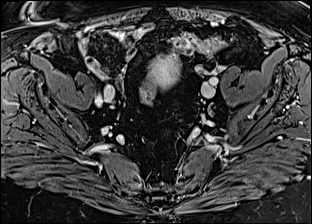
Post-contrast fat-suppressed T1-weighted MRI, axial slice.
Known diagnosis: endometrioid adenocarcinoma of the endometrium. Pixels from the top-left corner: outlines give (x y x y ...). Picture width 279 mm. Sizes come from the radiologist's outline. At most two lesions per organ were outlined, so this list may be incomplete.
The edge of the uterus is seen (32 × 31 mm); outline (162 54 170 55 174 57 177 61 179 68 179 77 177 83 172 87 165 89 150 82 146 78 148 68 153 63 155 56).